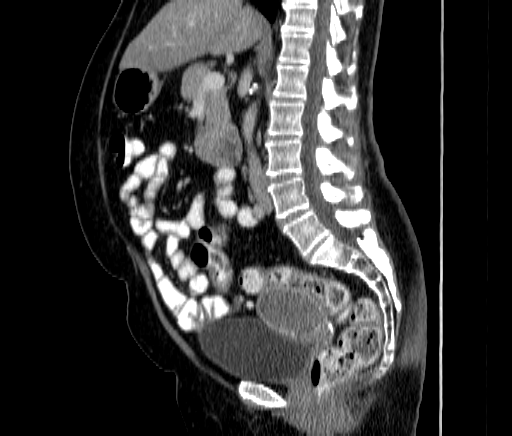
Contrast-enhanced CT, sagittal reformat, soft-tissue window (W 400, L 90).
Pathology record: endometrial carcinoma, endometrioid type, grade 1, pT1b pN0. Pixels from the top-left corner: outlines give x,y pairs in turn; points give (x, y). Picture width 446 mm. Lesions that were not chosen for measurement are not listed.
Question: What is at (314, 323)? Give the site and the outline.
Answer: Uterus (wall and tumor together), 7.7 × 4.4 cm; outline (274,284,287,284,314,293,325,308,333,327,330,343,311,343,295,340,273,329,257,312,258,293).